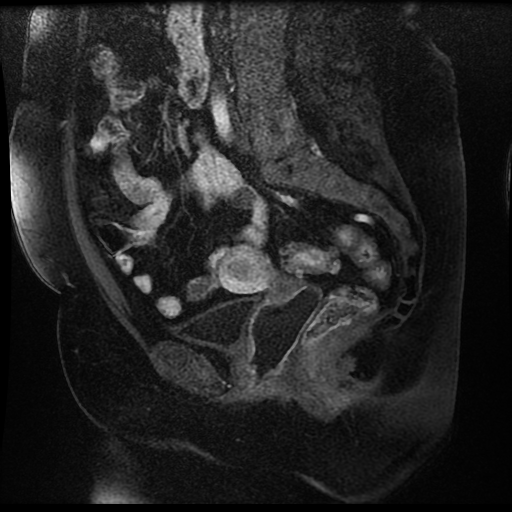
Picture 1: Post-contrast fat-suppressed T1-weighted MRI, sagittal slice.
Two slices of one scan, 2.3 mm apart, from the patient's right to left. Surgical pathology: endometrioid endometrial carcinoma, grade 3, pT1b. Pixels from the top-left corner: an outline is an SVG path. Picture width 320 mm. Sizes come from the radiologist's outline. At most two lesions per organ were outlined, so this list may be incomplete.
FINDINGS: The picture shows the tumor-bearing uterus, 37 × 31 mm; outline M236 245H247L259 249L268 255L276 271L274 282L265 289L246 294L226 289L218 275L219 266L225 253Z.
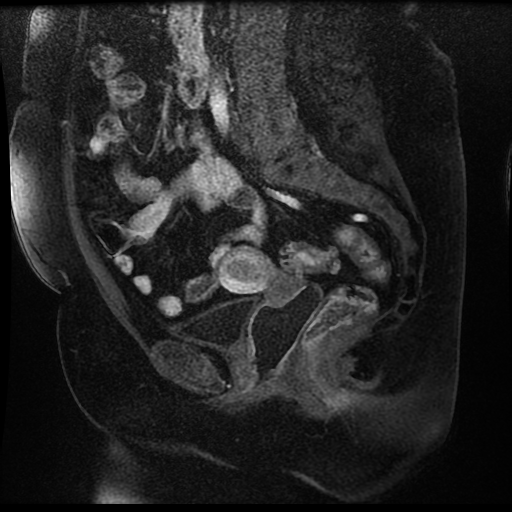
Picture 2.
FINDINGS: The tumor-bearing uterus is seen (36 × 31 mm); outline M250 245L264 253L273 263L274 276L265 289L256 292L240 293L228 290L220 282L219 266L225 253L236 246Z.